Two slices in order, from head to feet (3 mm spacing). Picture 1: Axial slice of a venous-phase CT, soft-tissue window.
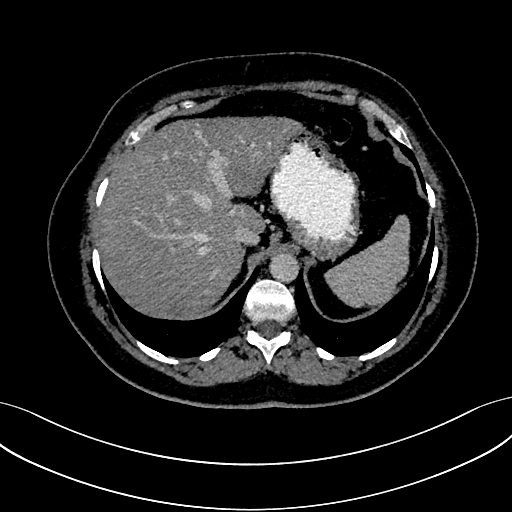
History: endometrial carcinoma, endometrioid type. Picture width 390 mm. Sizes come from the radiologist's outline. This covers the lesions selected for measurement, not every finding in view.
Selected for measurement:
- Lesion in the liver: 12 × 11 mm
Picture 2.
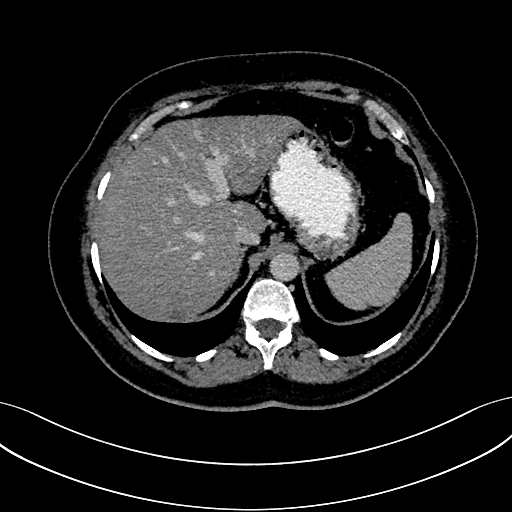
- Lesion in the liver: 13 mm in long axis